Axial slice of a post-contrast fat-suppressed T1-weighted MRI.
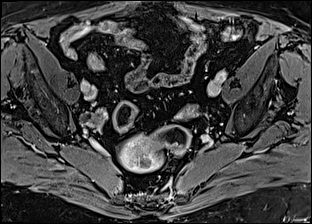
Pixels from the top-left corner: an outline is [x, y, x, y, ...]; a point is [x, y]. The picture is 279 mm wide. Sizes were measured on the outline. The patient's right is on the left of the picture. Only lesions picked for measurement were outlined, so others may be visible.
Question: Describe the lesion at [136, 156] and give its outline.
Answer: Tumor in the uterus, 30 × 27 mm; outline [139, 138, 143, 138, 147, 139, 149, 142, 153, 151, 154, 163, 153, 167, 149, 169, 136, 169, 131, 167, 126, 164, 124, 159, 124, 154, 128, 147].
Pathology of the tumor in the uterus: endometrioid endometrial carcinoma.